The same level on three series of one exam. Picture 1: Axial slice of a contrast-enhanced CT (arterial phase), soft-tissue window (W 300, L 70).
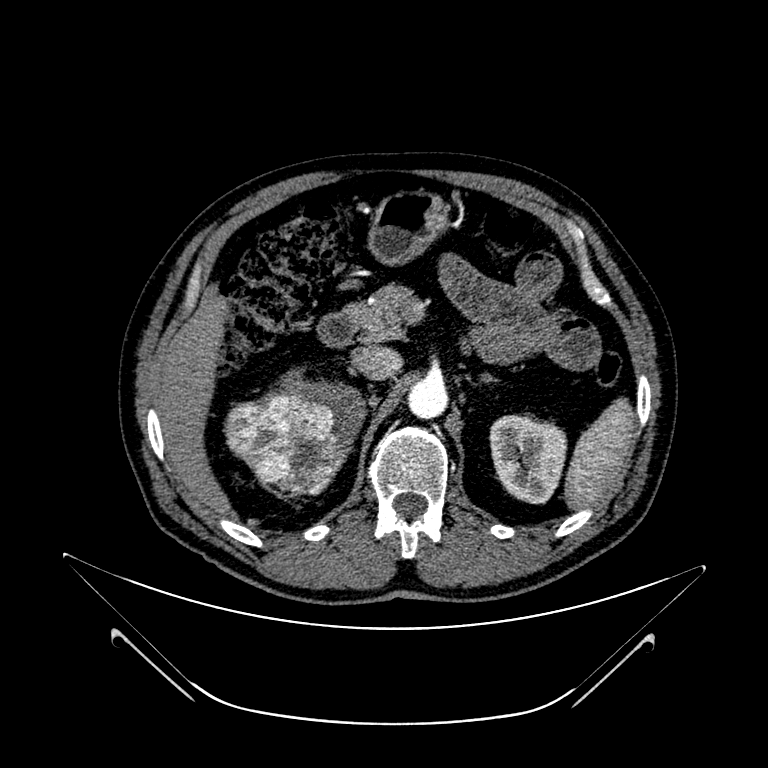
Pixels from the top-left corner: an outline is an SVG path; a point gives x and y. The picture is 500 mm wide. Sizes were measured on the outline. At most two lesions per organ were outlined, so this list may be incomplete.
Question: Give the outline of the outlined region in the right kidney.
Answer: Outline M294 366H304L311 379H324L351 386L360 393L365 407L362 423L332 481L318 495L284 491L262 479L231 451L224 432L225 419L232 407L242 401L261 396L281 373Z, 9.4 cm in long axis, about 80 HU.
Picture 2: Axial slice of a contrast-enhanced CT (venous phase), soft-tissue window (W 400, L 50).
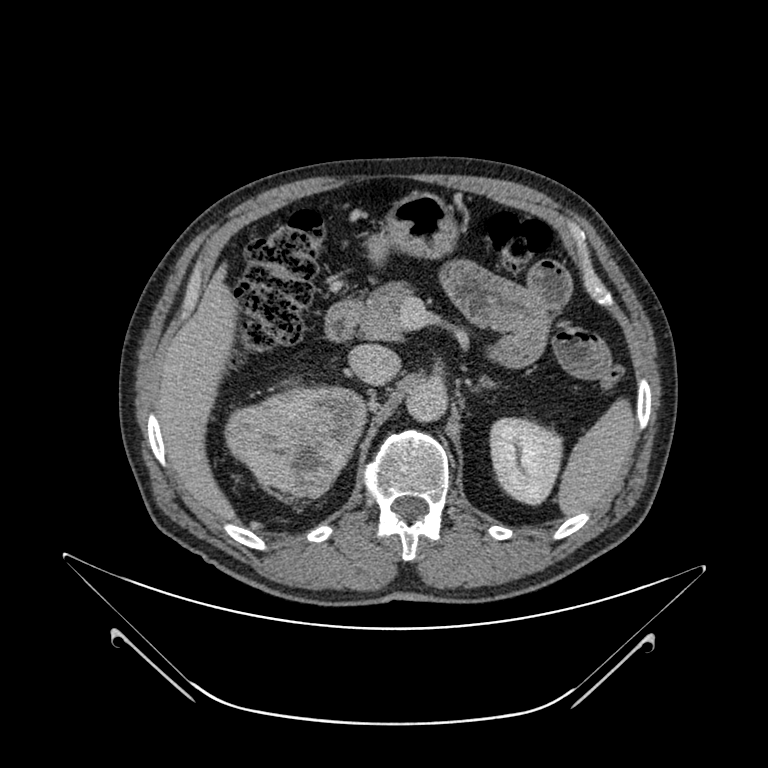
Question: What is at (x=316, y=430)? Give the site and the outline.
Answer: Outlined region in the right kidney, 9.6 × 7.4 cm, about 75 HU; outline M325 385L349 389L364 399L368 418L340 471L316 497L301 498L266 486L255 480L226 446L225 423L230 415L239 409L291 388Z.
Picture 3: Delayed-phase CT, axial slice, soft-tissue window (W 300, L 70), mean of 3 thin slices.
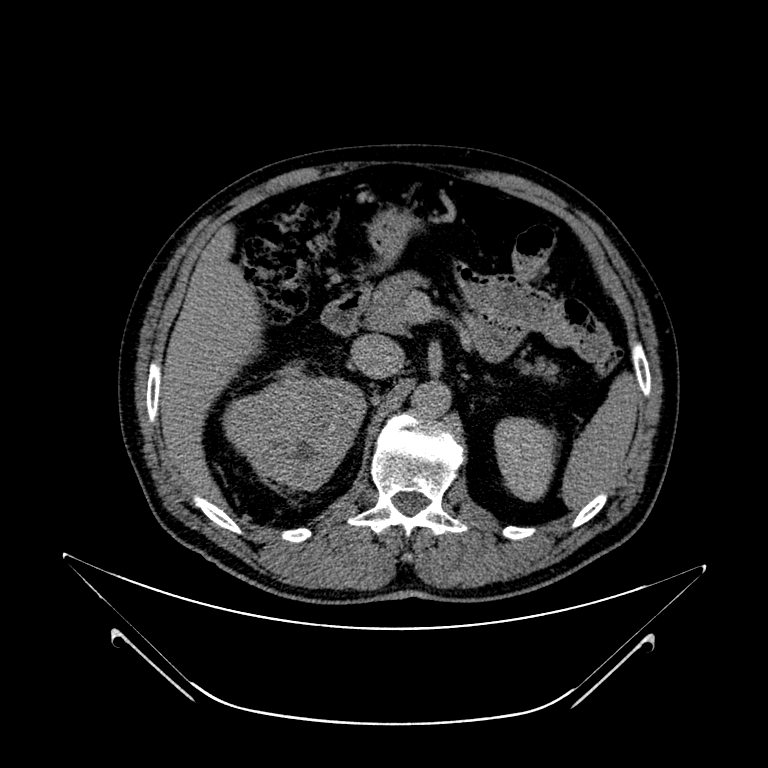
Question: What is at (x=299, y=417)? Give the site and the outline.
Answer: Outlined region in the right kidney, 9.5 × 8.3 cm, mean 60 HU; outline M291 362L299 363L306 373L352 382L361 391L365 403V412L336 465L322 484L308 490H294L275 485L261 478L243 454L229 441L223 430L224 413L230 403L271 387L282 368Z.
Mean attenuation of the outlined region in the right kidney: 80 HU on picture 1 (arterial phase), 75 HU on picture 2 (venous phase) and 60 HU on picture 3 (delayed phase).